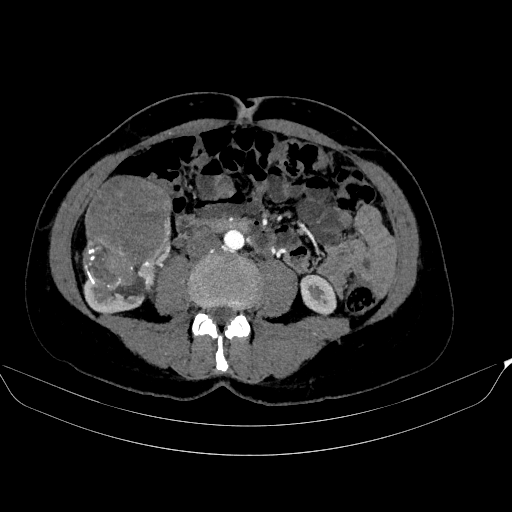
Picture 1: Axial slice of a contrast-enhanced CT (arterial phase), soft-tissue window.
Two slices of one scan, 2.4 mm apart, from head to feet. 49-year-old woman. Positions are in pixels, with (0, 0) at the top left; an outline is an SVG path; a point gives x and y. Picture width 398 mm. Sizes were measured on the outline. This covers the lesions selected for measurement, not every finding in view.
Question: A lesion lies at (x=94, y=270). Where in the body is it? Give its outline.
Answer: Lesion in the right kidney, 4.8 × 3.1 cm; outline M88 239H95L103 242L118 251L135 271L134 281L130 284L113 288H105L91 282L86 274L83 264V256Z.
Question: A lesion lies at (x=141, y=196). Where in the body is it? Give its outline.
Answer: Tumor in the right kidney, 7.1 × 6.8 cm; outline M130 176L148 180L161 186L170 201V228L166 241L159 252L139 264L132 263L120 251L91 236L86 230V217L93 198L102 184L114 177Z.
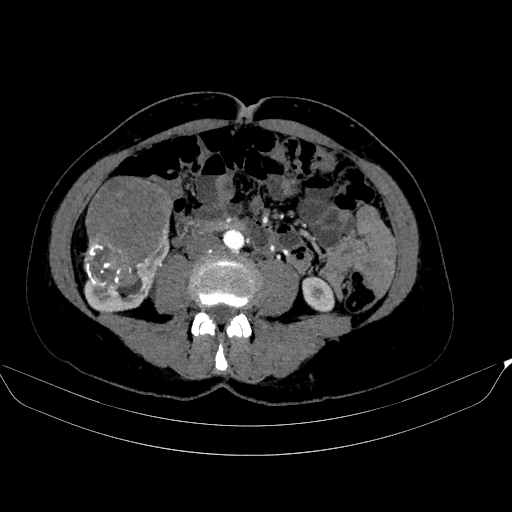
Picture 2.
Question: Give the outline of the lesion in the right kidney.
Answer: Outline M89 238L100 240L112 247L135 273V283L113 288L93 283L84 265Z, 5.0 × 2.9 cm.
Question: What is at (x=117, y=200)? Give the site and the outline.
Answer: Tumor in the right kidney, 7.0 × 6.9 cm; outline M122 176L140 178L160 186L171 202L167 235L163 243L153 255L137 263L124 260L107 242L90 235L86 225L89 208L102 184Z.
The tumor in the right kidney proved to be clear cell renal cell carcinoma.